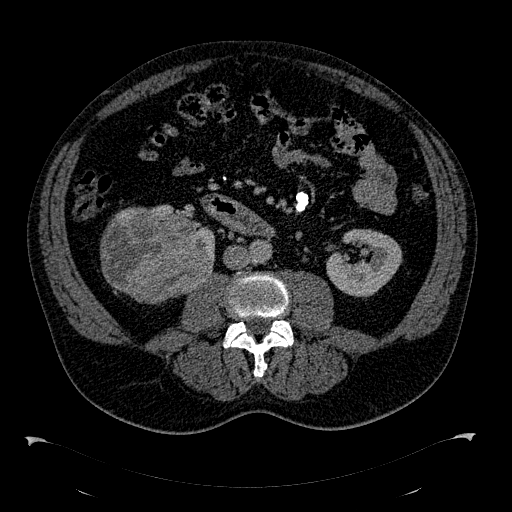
Picture 1: Axial slice of a contrast-enhanced CT, soft-tissue window (W 450, L 110).
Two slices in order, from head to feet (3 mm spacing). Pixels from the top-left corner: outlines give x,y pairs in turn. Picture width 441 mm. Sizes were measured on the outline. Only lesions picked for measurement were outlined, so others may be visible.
Right renal mass: 9.8 × 8.2 cm, averaging 65 HU; outline (132,208,152,209,187,219,194,225,209,261,207,278,191,290,162,301,142,302,115,288,101,268,101,241,109,220,117,213).
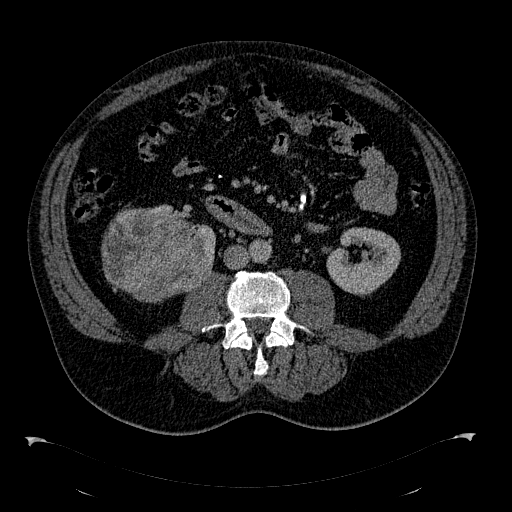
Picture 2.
Right renal mass: 9.6 cm in long axis, about 70 HU; outline (130,209,146,209,170,218,185,220,189,223,200,248,207,259,208,273,199,285,163,299,141,300,112,284,105,274,102,246,108,225,119,213).
Pathology of the right renal mass: clear cell renal cell carcinoma.